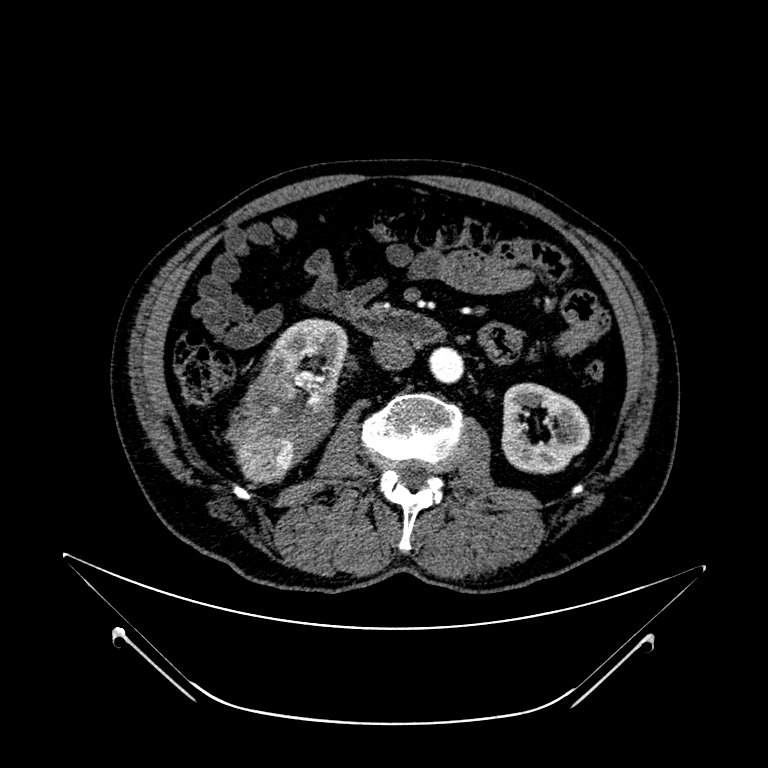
Picture 1: Arterial-phase CT, axial slice, soft-tissue window (W 300, L 70).
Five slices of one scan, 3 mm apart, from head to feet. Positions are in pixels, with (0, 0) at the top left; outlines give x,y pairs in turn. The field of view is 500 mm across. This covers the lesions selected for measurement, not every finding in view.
The outlined region in the right kidney is seen (82 mm in long axis, averaging 75 HU); outline (275,368,302,371,322,377,333,397,331,427,281,478,265,483,249,480,241,469,227,432,236,405,253,378,261,371).
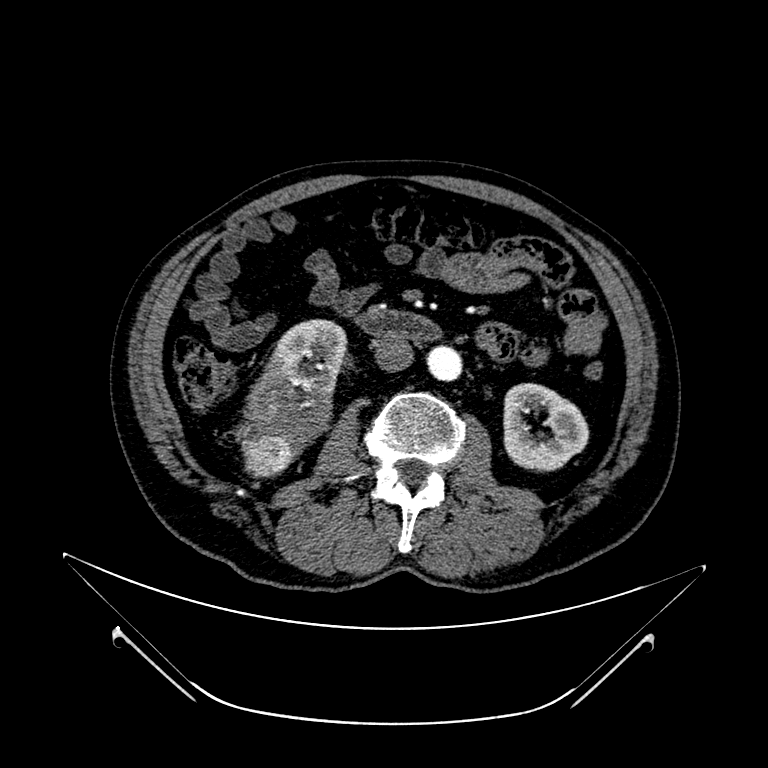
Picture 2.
The picture shows the outlined region in the right kidney, 76 mm in long axis, averaging 65 HU; outline (267,370,285,370,322,382,330,393,332,403,326,429,282,472,268,478,252,476,247,469,235,432,254,380).
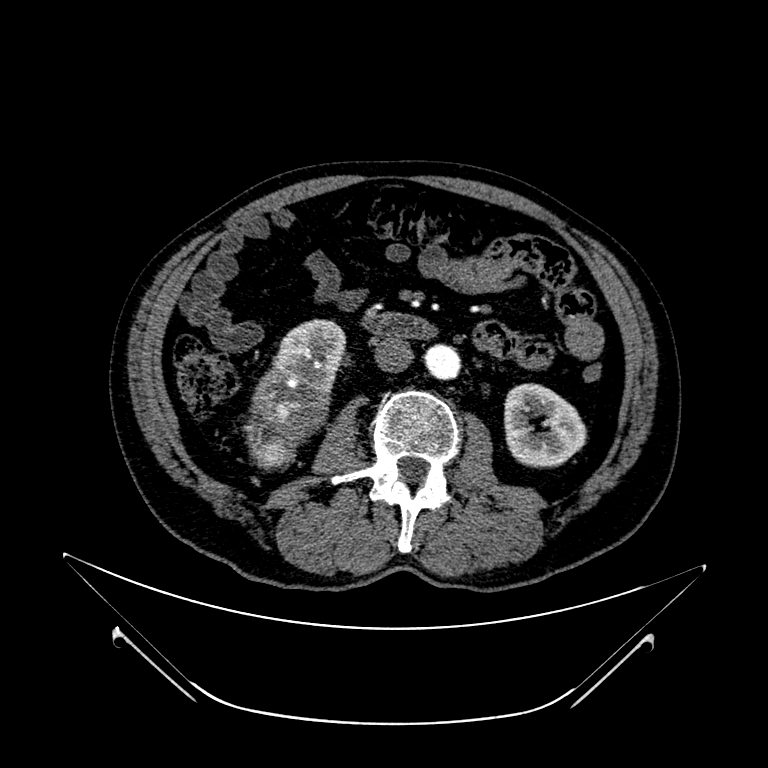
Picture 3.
The picture shows the outer part of the outlined region in the right kidney, 70 × 50 mm; outline (271,369,289,369,315,377,327,389,329,398,328,414,324,422,300,448,275,467,264,469,256,466,250,458,245,421,250,396,259,379).
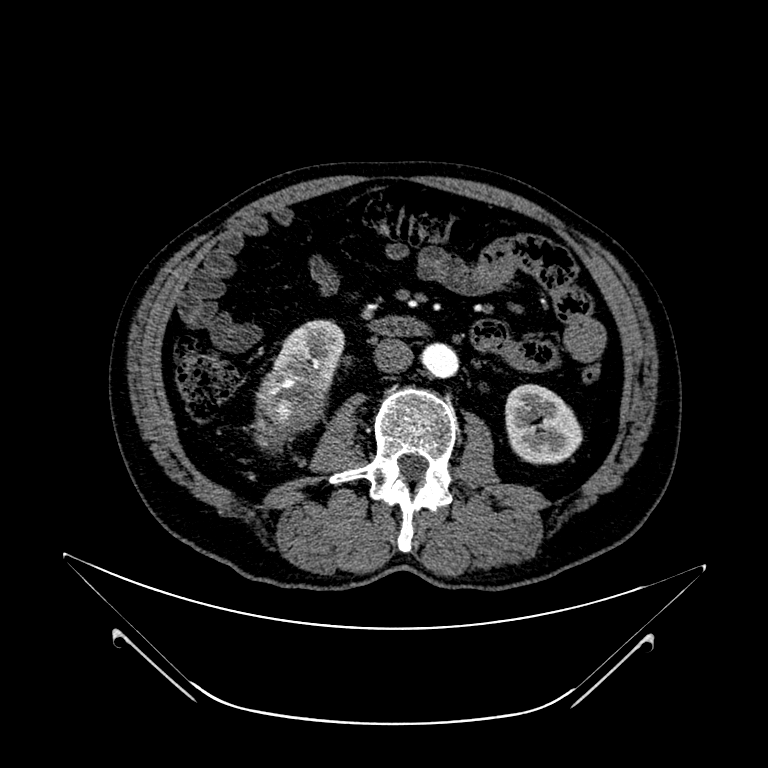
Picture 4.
The picture shows the outer part of the outlined region in the right kidney, 62 × 45 mm; outline (288,367,311,373,322,382,326,394,325,408,320,418,310,429,287,442,277,453,268,456,261,454,254,439,252,417,256,391,270,371).
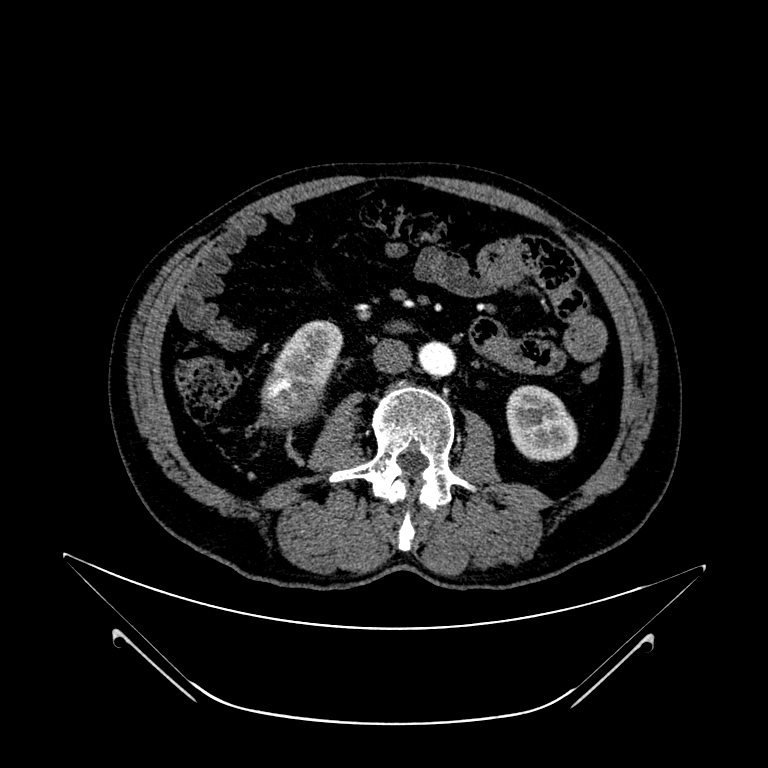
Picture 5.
Outer part of the outlined region in the right kidney: 48 × 40 mm; outline (297,368,317,378,321,399,310,420,285,430,261,427,259,416,260,392,270,373,280,369).